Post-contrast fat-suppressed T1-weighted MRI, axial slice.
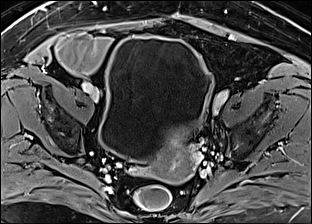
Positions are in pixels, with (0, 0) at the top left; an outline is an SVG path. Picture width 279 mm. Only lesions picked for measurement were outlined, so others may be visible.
Outer part of the uterus: 2.3 cm in long axis; outline M176 125L188 126L189 132L185 146L175 147L170 145L165 136L167 129Z.